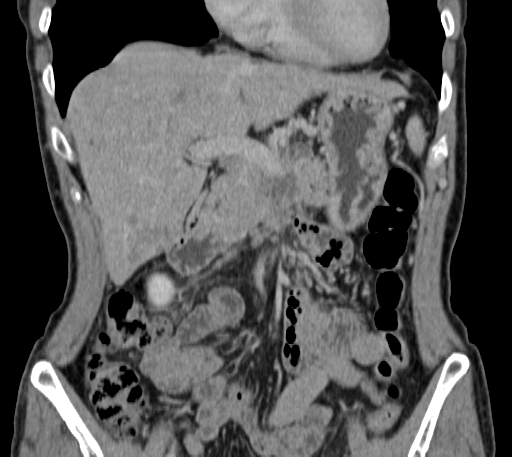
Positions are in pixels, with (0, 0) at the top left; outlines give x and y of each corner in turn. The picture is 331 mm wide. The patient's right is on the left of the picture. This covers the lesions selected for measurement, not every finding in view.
The edge of the hepatic mass is seen (15 × 4 mm); <outline>177 58 191 63 168 66 171 63 170 60</outline>. The picture shows a mass in the head of the pancreas, 29 mm in long axis; <outline>277 172 291 172 296 177 299 184 298 189 301 191 292 203 283 208 268 208 261 205 257 190 259 181 265 176</outline>.
The mass in the head of the pancreas proved to be pancreatic ductal adenocarcinoma.
Coronal reformat of a contrast-enhanced CT, soft-tissue window.